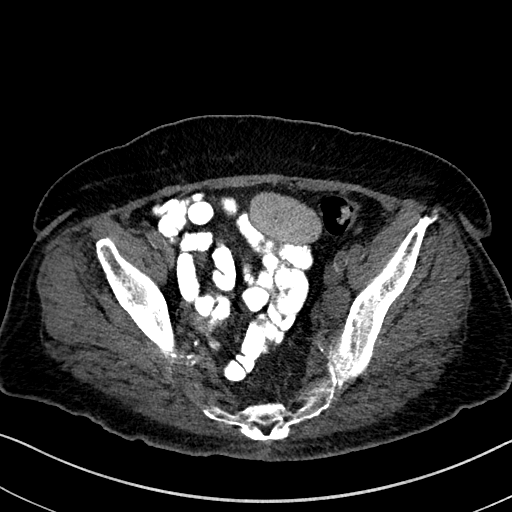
TECHNIQUE: Axial slice of a CT, soft-tissue window.
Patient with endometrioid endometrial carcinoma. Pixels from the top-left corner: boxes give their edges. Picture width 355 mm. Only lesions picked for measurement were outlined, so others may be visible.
FINDINGS: The picture shows a left iliac lymph node, 2.0 cm in short axis; box (left=322, top=286, right=349, bottom=318).